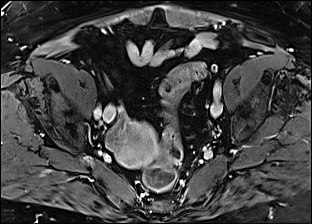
Picture 1: Post-contrast fat-suppressed T1-weighted MRI, axial slice.
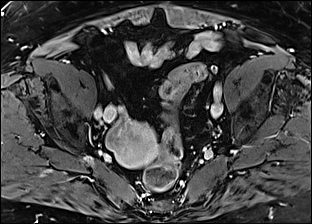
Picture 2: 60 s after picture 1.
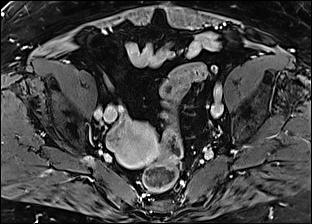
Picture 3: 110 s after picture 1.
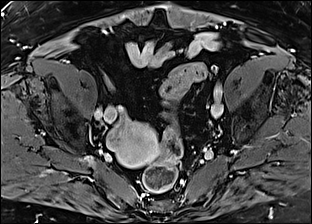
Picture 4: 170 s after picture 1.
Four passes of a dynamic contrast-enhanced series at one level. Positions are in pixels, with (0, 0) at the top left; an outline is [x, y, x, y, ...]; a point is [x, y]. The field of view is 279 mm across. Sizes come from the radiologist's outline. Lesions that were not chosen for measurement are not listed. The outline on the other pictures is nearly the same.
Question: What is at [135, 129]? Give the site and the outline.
Answer: Uterus, 44 mm in long axis; outline [134, 121, 148, 123, 155, 130, 158, 155, 153, 161, 140, 167, 127, 167, 118, 160, 115, 148, 124, 125].